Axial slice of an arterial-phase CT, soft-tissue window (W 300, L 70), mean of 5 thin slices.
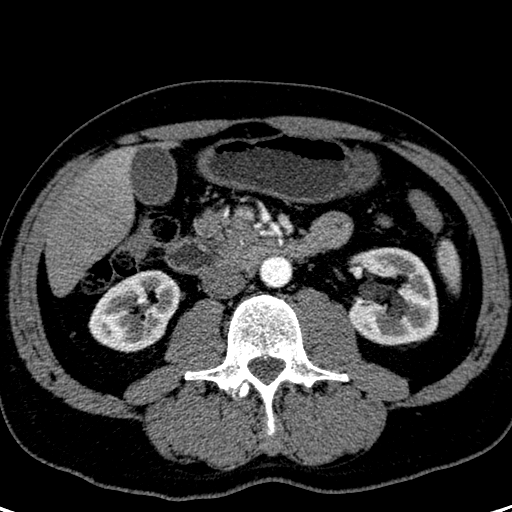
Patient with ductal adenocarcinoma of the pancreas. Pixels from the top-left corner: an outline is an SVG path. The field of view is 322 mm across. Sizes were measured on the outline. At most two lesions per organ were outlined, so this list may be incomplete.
Measured lesion: A tumor in the head of the pancreas is seen (5.1 × 2.4 cm, about 60 HU); outline M214 211L223 218L240 219L251 229L267 232L272 244L271 252L259 259L250 260L228 256L202 234L198 227V218L205 212Z.